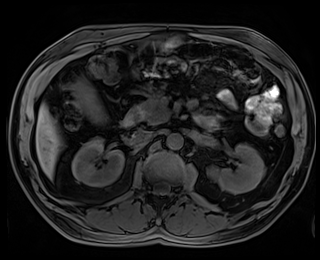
Picture 1: Axial slice of a fat-suppressed T1-weighted MRI.
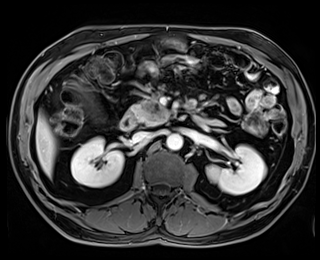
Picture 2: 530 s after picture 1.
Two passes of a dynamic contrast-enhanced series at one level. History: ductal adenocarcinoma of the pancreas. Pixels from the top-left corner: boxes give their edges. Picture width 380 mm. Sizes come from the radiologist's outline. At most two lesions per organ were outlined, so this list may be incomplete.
Pancreatic head mass: 24 × 17 mm; box (left=141, top=99, right=160, bottom=113).